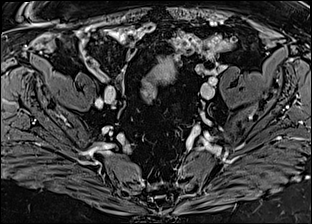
Post-contrast fat-suppressed T1-weighted MRI, axial slice.
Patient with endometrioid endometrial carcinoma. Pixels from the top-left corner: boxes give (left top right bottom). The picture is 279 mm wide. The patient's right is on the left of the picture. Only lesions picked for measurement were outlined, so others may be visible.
[{"finding": "edge of the uterus", "details": "2.8 cm in long axis", "box": "(147 56 176 84)"}]